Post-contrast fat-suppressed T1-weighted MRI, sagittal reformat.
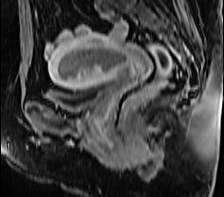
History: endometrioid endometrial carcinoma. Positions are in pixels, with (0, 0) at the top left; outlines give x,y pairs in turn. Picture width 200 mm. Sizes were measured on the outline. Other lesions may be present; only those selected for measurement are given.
- Uterus (wall and tumor together): 87 × 49 mm; outline (93,34,102,34,129,53,140,56,144,65,127,66,115,80,87,89,67,89,54,84,47,64,53,51,70,40,82,40)